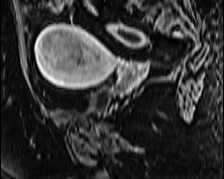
Post-contrast fat-suppressed T1-weighted MRI, sagittal reformat.
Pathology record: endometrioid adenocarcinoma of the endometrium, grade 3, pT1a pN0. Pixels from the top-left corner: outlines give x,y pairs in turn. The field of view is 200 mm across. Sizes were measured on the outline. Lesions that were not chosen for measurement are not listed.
- Uterus with the tumor inside it: 7.3 × 5.5 cm; outline (54,22,65,22,71,27,84,29,115,56,112,59,113,66,108,75,94,86,57,86,44,77,38,68,34,52,37,36,44,27)